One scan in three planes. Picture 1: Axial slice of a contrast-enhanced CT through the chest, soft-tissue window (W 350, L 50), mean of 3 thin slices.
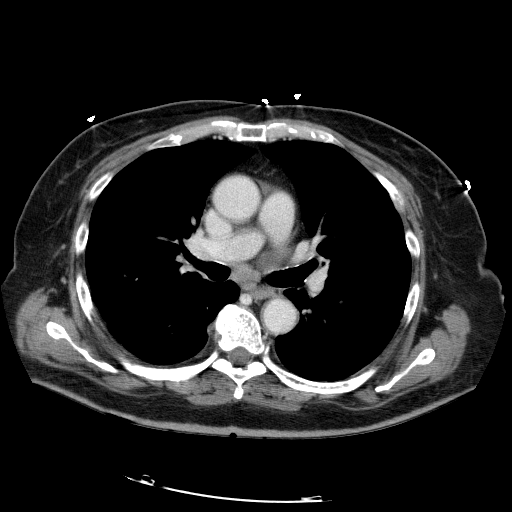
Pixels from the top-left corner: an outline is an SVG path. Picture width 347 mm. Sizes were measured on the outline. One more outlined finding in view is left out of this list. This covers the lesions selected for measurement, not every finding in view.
Selected for measurement:
- Mediastinal lymph node: 1.8 cm in short axis; outline M240 263L251 264L258 270L260 274V278L255 288L249 290L244 289L233 281L231 274L236 265Z
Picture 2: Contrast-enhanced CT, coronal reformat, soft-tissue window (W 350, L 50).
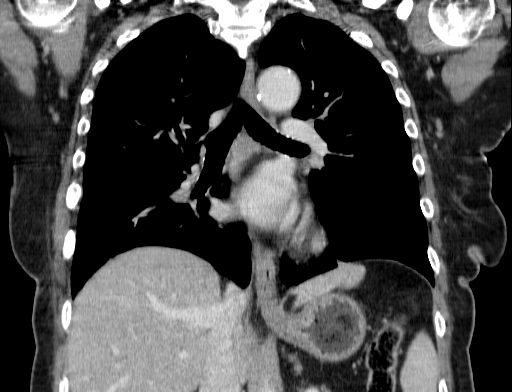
- Mediastinal lymph node: 3.3 × 1.9 cm; outline M239 134H245L255 140L260 149L257 150L248 159L241 168L236 180H232L229 171L232 157L231 147Z
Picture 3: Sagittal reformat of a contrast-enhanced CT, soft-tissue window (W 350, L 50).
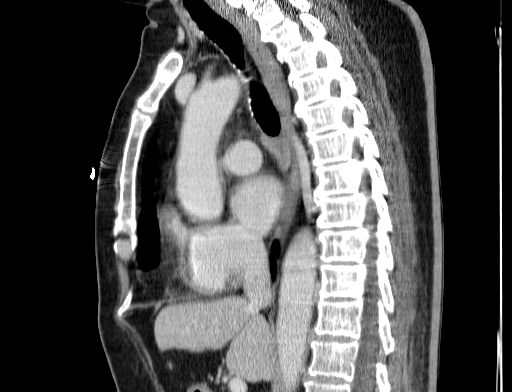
- Mediastinal lymph node: 1.4 cm in short axis; outline M261 136L281 137L288 141L290 150L289 166L286 170H281L279 167L276 159L264 148L261 140Z
In three dimensions the mediastinal lymph node is 2.1 × 1.8 cm across and 3.3 cm from top to bottom, with a volume near 4.6 mL.